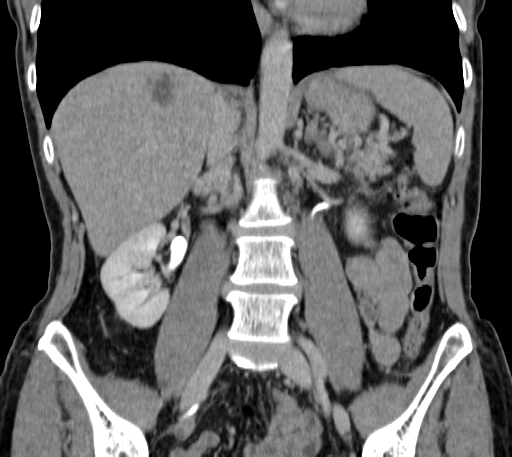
Contrast-enhanced CT, coronal reformat, soft-tissue window (W 360, L 60).
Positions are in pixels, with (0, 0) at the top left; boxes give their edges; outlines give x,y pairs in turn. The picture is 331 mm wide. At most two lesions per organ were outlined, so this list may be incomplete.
[{"finding": "mass in the liver (no. 1)", "details": "27 × 21 mm, mean 40 HU", "outline": "(156,77,175,77,182,82,179,87,182,91,173,102,172,108,156,108,156,104,151,101,145,92,146,89,142,84,142,81)"}, {"finding": "outer part of the mass in the liver (no. 2)", "details": "5 × 2 mm", "box": "(left=174, top=74, right=181, bottom=76)"}]